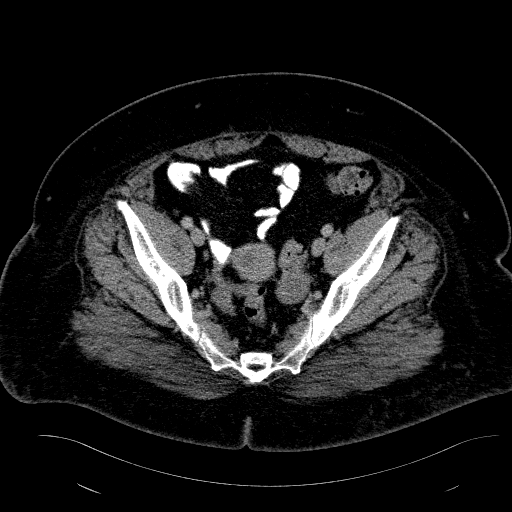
Picture 1: CT, axial slice, soft-tissue window.
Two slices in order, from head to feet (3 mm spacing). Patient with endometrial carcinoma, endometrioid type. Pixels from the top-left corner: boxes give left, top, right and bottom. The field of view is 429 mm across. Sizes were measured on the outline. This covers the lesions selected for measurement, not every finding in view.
FINDINGS: The picture shows the region outlined for the tumor in the uterus, 19 mm in long axis; <box>239 249 261 267</box>.
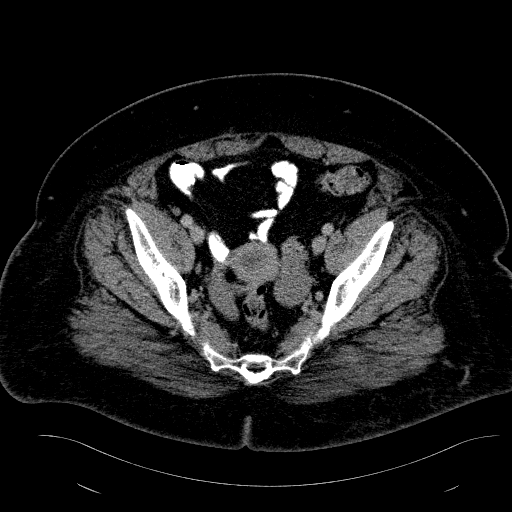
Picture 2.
FINDINGS:
1. The region outlined for the tumor in the uterus is seen (24 × 20 mm); <box>240 249 267 272</box>.
2. Edge of the left pelvic lymph node: 2 mm in short axis; <box>339 214 344 224</box>.